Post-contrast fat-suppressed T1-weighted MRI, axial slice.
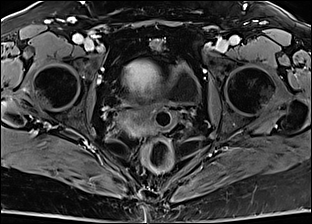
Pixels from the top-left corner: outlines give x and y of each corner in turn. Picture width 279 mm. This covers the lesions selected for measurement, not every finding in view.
FINDINGS: Edge of the uterus: 36 × 36 mm; <outline>141 59 154 64 159 68 162 77 160 84 152 89 144 98 138 97 129 92 124 86 122 79 124 66 132 61</outline>.